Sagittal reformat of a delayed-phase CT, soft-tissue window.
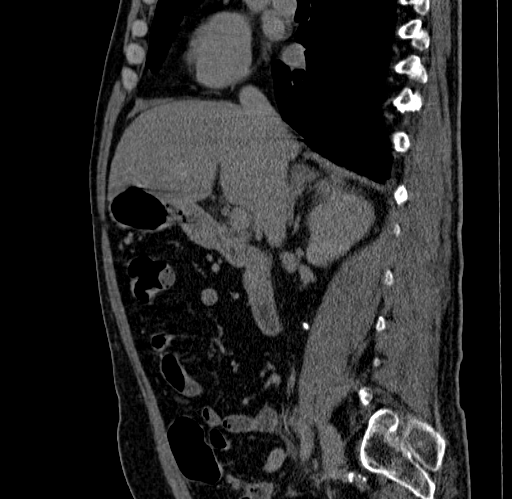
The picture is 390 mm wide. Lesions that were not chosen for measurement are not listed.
- Tumor in the right kidney: 53 mm in long axis
The tumor in the right kidney proved to be clear cell RCC.